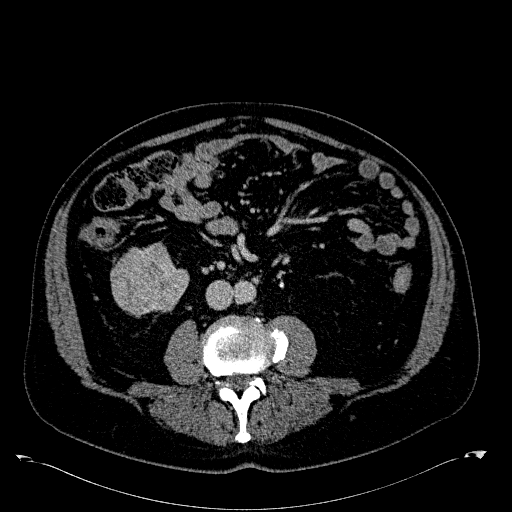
Picture 1: Contrast-enhanced CT (delayed phase), axial slice, soft-tissue window (W 300, L 70).
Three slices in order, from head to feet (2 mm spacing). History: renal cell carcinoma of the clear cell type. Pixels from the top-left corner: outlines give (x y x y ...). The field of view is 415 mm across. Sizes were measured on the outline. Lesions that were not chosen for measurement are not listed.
The picture shows a tumor in the right kidney, 64 × 55 mm, mean 90 HU; outline (159 243 167 251 175 268 185 270 189 275 185 291 171 310 139 314 127 311 119 306 113 295 113 266 131 249).
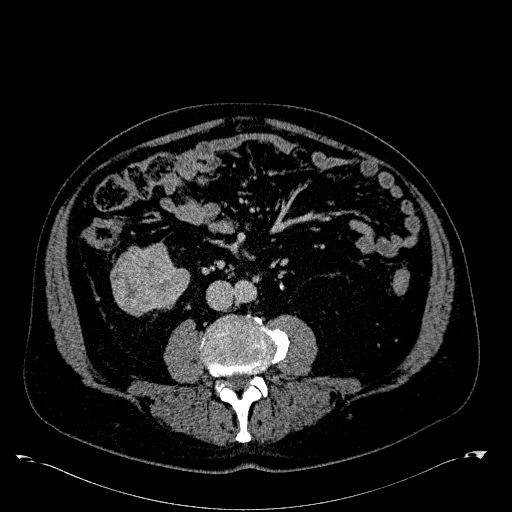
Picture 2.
A tumor in the right kidney is seen (65 × 56 mm, mean 85 HU); outline (160 243 164 245 175 267 188 273 189 282 170 307 134 315 117 302 110 272 117 258 134 246 142 249).
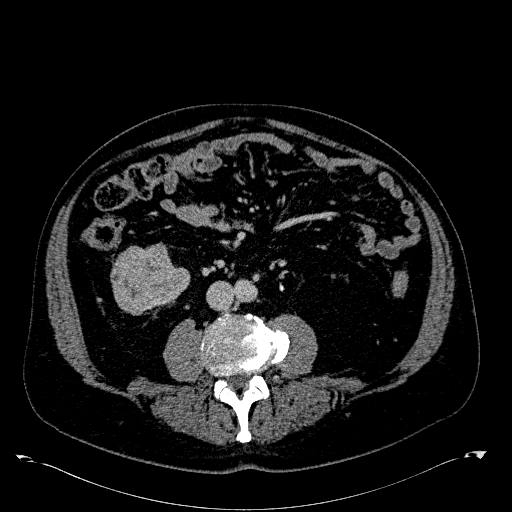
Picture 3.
The picture shows a tumor in the right kidney, 64 × 54 mm, about 85 HU; outline (162 244 175 267 182 268 189 274 187 287 168 303 138 314 123 310 116 300 111 280 116 258 133 246 144 249).